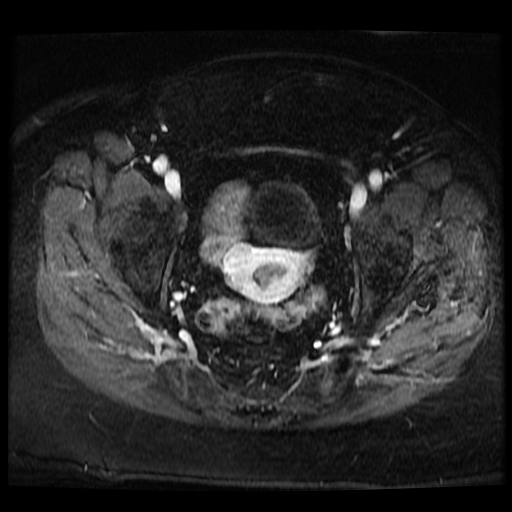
TECHNIQUE: Oblique axial slice of a post-contrast fat-suppressed T1-weighted MRI.
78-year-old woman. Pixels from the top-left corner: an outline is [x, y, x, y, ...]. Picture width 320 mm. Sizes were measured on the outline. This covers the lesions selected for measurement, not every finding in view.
FINDINGS:
1. The outlined region in the uterus is seen (2.2 × 1.5 cm); outline [240, 243, 249, 246, 252, 250, 253, 258, 250, 265, 232, 273, 225, 271, 224, 267, 224, 256, 228, 250].
2. The picture shows a uterine tumor, 2.2 × 1.6 cm; outline [271, 262, 285, 266, 285, 275, 281, 278, 275, 275, 270, 278, 270, 283, 264, 291, 260, 290, 252, 279, 253, 270, 261, 264].
IMPRESSION: The uterine tumor proved to be endometrioid endometrial carcinoma.